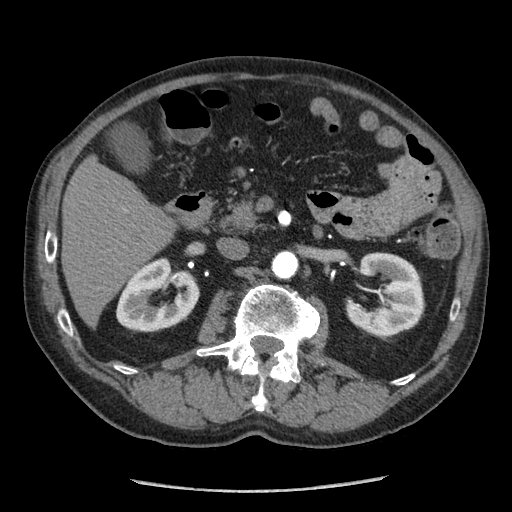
Picture 1: Contrast-enhanced CT (arterial phase), axial slice, soft-tissue window (W 400, L 40).
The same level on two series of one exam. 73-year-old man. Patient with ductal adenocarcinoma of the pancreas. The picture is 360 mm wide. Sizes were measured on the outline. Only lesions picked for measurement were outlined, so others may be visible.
FINDINGS: Mass in the pancreas: 2.3 × 2.0 cm, about 30 HU.
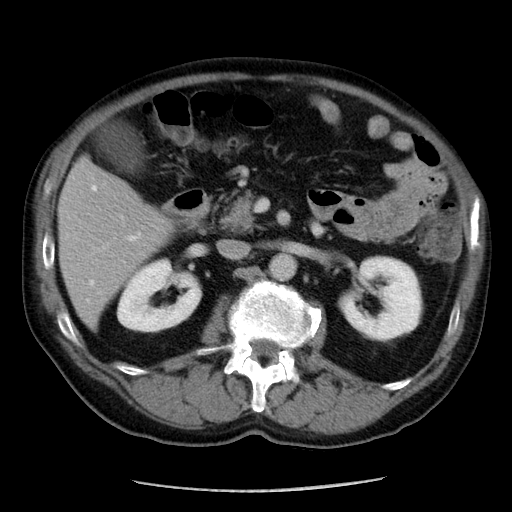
Picture 2: Axial slice of a contrast-enhanced CT (venous phase), soft-tissue window (W 360, L 60).
FINDINGS: A mass in the pancreas is seen (2.8 × 2.0 cm, averaging 55 HU).
Mean attenuation of the mass in the pancreas: 30 HU on picture 1 (arterial phase) and 55 HU on picture 2 (venous phase).